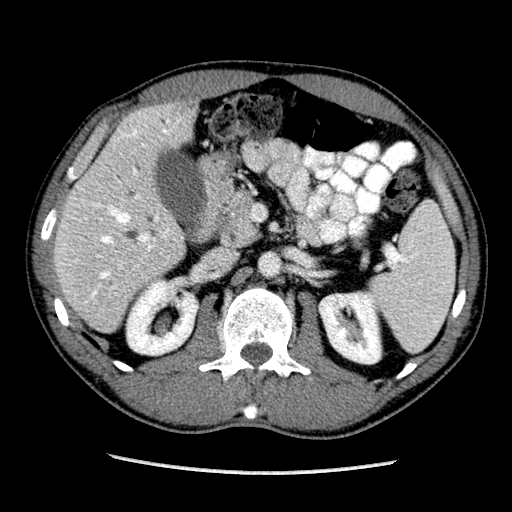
Picture 1: Axial slice of a CT, soft-tissue window (W 300, L 70).
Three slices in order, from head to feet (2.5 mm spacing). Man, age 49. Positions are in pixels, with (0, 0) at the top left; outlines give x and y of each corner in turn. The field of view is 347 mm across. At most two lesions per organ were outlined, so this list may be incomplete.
FINDINGS: The picture shows a pancreatic mass, 2.7 cm in long axis; <outline>247 195 251 196 252 205 246 221 242 226 233 229 225 227 222 220 224 212 241 196</outline>.
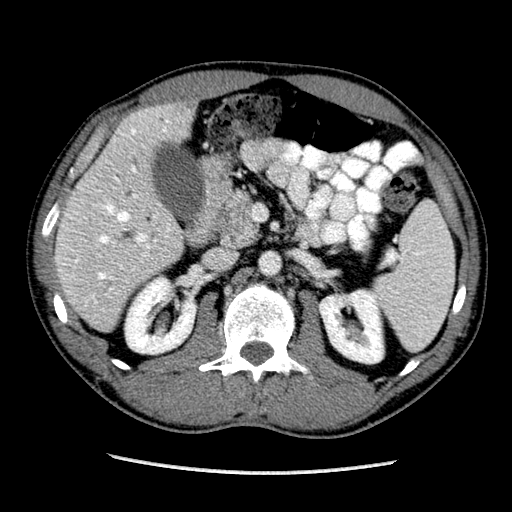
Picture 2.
FINDINGS: Pancreatic mass: 2.9 × 1.8 cm; <outline>246 200 249 202 251 206 251 214 242 229 229 235 221 234 217 227 217 218 219 214 239 201</outline>.
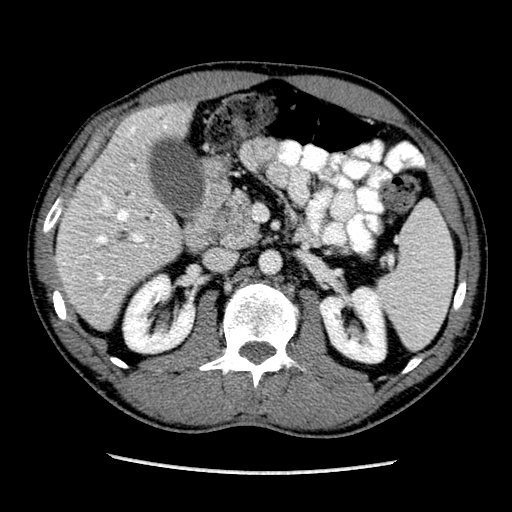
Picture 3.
FINDINGS: A pancreatic mass is seen (3.0 × 2.1 cm); <outline>240 202 245 202 250 204 252 211 251 220 241 234 235 236 228 236 220 234 215 230 213 223 214 218 222 208</outline>.